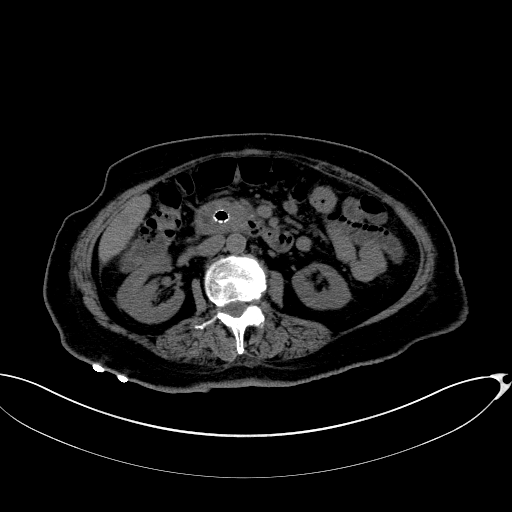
Picture 1: CT without IV contrast, axial slice, soft-tissue window (W 300, L 70), mean of 3 thin slices.
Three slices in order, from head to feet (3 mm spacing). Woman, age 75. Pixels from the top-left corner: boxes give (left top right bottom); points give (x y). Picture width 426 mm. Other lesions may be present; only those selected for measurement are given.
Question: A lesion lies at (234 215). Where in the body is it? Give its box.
Answer: Pancreatic mass, 2.4 cm in long axis, averaging 40 HU; box (227 203 254 221).
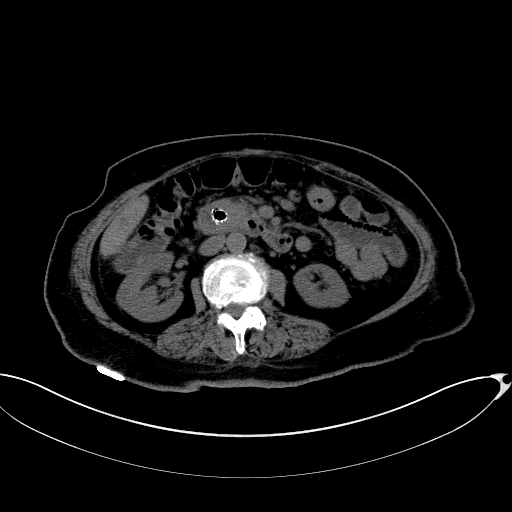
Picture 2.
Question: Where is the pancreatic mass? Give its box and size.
Answer: Box (223 204 245 222), 2.1 × 1.6 cm, averaging 45 HU.
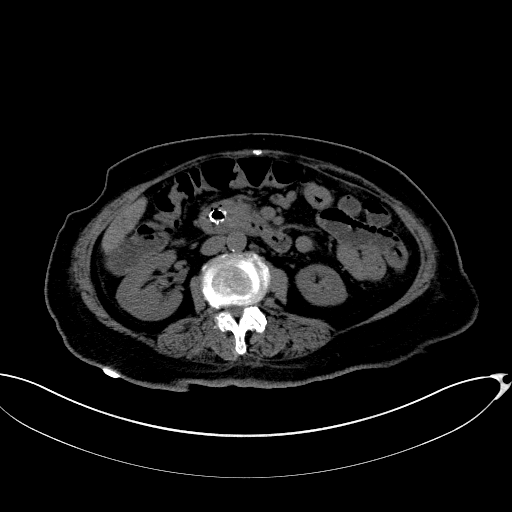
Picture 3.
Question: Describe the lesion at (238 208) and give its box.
Answer: Pancreatic mass, 2.3 cm in long axis, mean 40 HU; box (224 203 250 222).